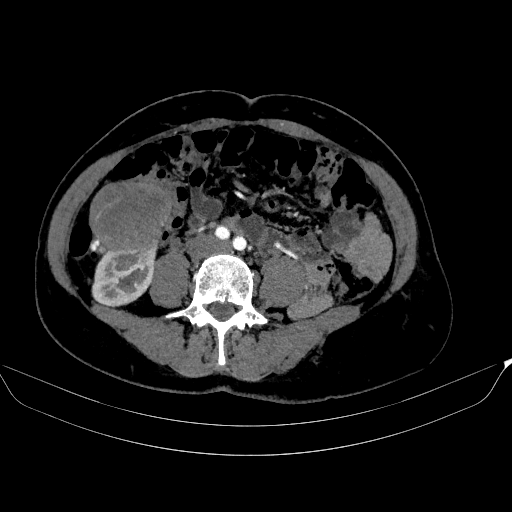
Arterial-phase CT, axial slice, soft-tissue window.
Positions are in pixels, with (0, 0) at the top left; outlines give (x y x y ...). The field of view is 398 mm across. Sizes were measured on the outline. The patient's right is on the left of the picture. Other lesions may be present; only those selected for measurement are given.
[{"finding": "edge of the lesion in the right kidney", "details": "1.4 × 1.0 cm", "outline": "(97 239 106 248 106 251 103 253 92 251 90 249 90 243 93 240)"}, {"finding": "mass in the right kidney", "details": "6.5 × 5.7 cm", "outline": "(108 184 150 184 167 195 169 213 156 240 147 249 131 253 116 251 102 242 91 227 92 202 98 191)"}]
The mass in the right kidney proved to be clear cell renal cell carcinoma.